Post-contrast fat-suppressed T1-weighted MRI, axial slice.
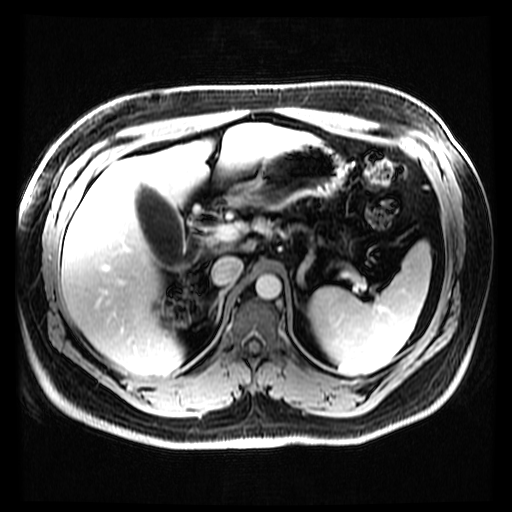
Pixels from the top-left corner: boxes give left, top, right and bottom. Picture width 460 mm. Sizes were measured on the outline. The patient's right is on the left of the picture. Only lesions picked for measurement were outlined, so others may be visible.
The picture shows a retroperitoneal lymph node, 2.1 × 1.1 cm; <box>237 238 257 252</box>.